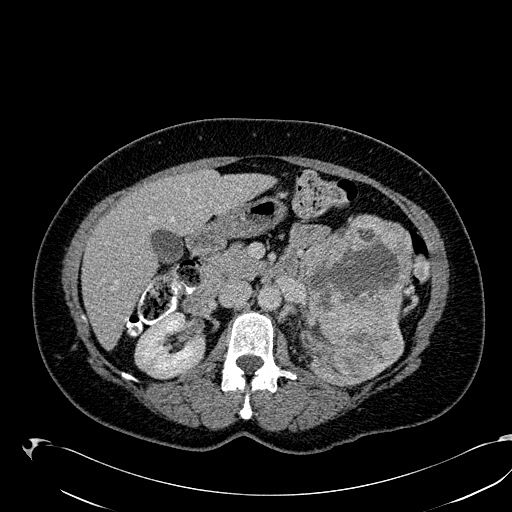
Picture 1: CT, axial slice, soft-tissue window (W 360, L 60).
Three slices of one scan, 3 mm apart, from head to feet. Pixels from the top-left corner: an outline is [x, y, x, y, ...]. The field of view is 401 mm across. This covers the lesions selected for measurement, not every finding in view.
- Tumor thrombus in the left renal vein: 4.7 × 1.4 cm, averaging 110 HU; outline [287, 275, 293, 276, 305, 289, 306, 306, 314, 316, 313, 322, 303, 318, 300, 302, 291, 300, 281, 288, 272, 283, 272, 278]
- Mass in the left kidney: 13.2 cm in long axis, averaging 70 HU; outline [365, 215, 401, 225, 410, 238, 412, 260, 402, 286, 396, 318, 403, 343, 401, 352, 396, 360, 376, 375, 354, 383, 345, 379, 333, 365, 334, 345, 324, 336, 311, 310, 305, 256, 310, 248, 354, 219]
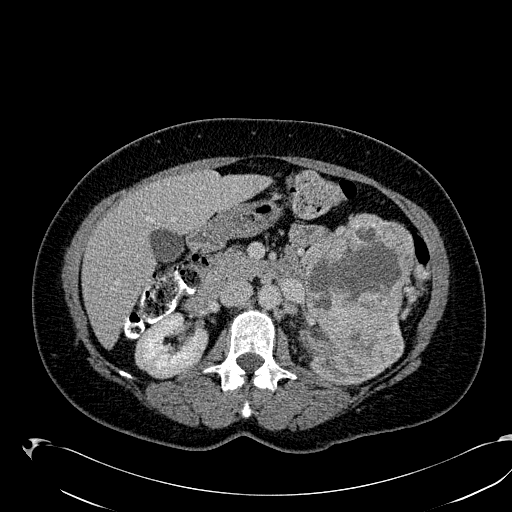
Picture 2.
- Tumor thrombus in the left renal vein: 4.3 × 1.7 cm, mean 115 HU; outline [297, 275, 301, 277, 306, 288, 306, 301, 312, 311, 313, 320, 304, 315, 302, 303, 284, 292, 281, 287, 280, 277]
- Mass in the left kidney: 13.4 × 8.5 cm, averaging 70 HU; outline [358, 214, 371, 214, 384, 221, 399, 224, 408, 230, 414, 246, 414, 258, 401, 290, 401, 302, 397, 312, 403, 349, 397, 359, 377, 374, 355, 383, 334, 366, 334, 342, 310, 313, 306, 298, 303, 260, 310, 247]
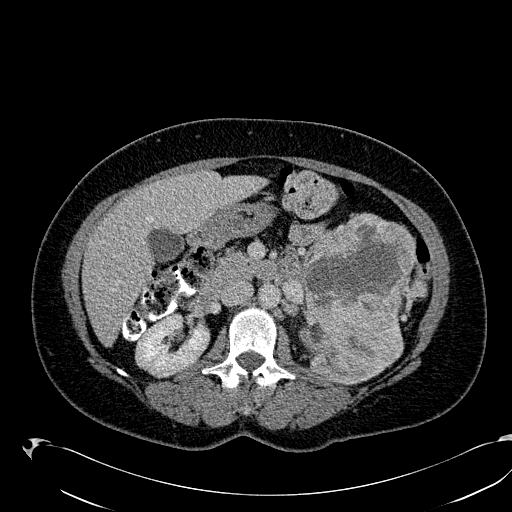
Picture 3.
- Tumor thrombus in the left renal vein: 2.0 × 1.7 cm, averaging 120 HU; outline [282, 282, 300, 282, 302, 286, 302, 300, 292, 301, 284, 299, 281, 289]
- Mass in the left kidney: 13.3 × 8.6 cm, about 70 HU; outline [357, 214, 370, 214, 408, 230, 414, 243, 414, 257, 400, 290, 397, 312, 402, 349, 399, 356, 379, 373, 354, 382, 334, 367, 327, 356, 323, 332, 306, 306, 302, 262, 311, 245, 320, 235]
The mass in the left kidney proved to be renal cell carcinoma of the clear cell type.